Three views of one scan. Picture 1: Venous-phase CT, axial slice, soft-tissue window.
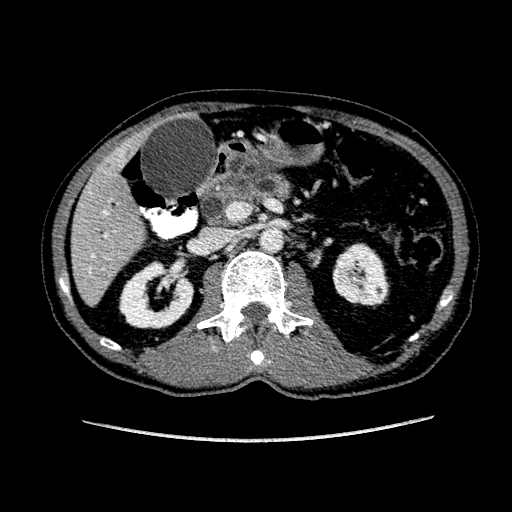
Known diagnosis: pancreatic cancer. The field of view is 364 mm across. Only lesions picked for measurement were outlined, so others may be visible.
FINDINGS: The picture shows a mass in the pancreas (no. 1), 37 mm in long axis.
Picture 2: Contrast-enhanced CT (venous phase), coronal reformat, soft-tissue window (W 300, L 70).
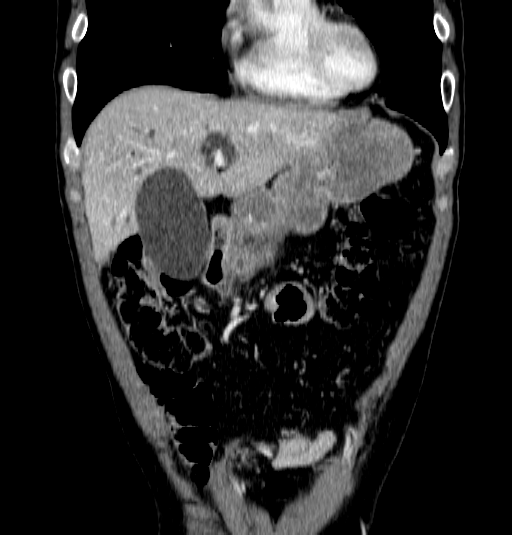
FINDINGS: A mass in the pancreas (no. 1) is seen (48 mm in long axis).
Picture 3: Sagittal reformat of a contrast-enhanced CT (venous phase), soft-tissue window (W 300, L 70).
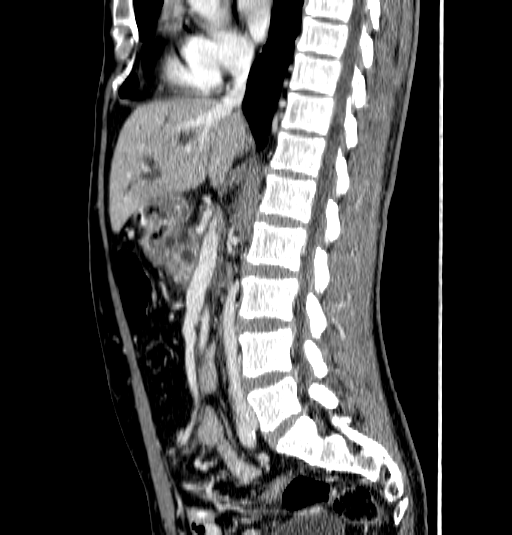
FINDINGS:
1. Mass in the pancreas (no. 1): 36 mm in long axis.
2. Outer part of the mass in the pancreas (no. 2): 23 mm in long axis.
Whole mass in the pancreas (no. 1): 37 × 28 × 28 mm (long axis, short axis, height); volume about 12 mL.